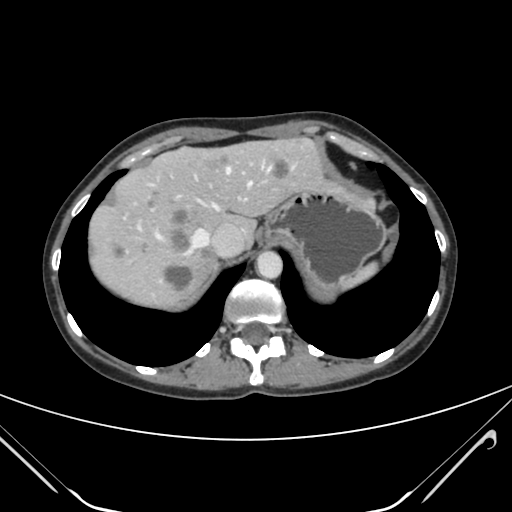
Axial slice of a contrast-enhanced CT, soft-tissue window.
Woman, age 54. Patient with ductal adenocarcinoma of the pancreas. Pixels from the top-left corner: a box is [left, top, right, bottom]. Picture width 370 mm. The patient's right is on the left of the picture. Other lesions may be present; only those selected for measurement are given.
Measured lesions: Lesion in the liver: 25 mm in long axis; box [161, 264, 194, 290]. Hepatic mass: 19 × 17 mm; box [169, 228, 190, 252].